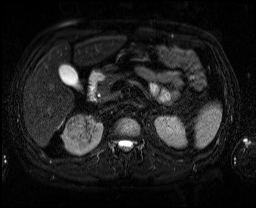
Picture 1: Axial slice of a fat-suppressed T2-weighted MRI.
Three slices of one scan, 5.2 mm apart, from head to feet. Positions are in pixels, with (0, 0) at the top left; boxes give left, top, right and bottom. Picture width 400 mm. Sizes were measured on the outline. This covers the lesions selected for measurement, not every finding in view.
Measured lesion: Tumor in the right kidney: 51 × 48 mm; <box>65 114 96 143</box>.
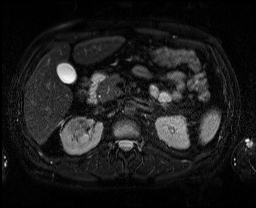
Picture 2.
Outer part of the tumor in the right kidney: 37 × 31 mm; <box>67 116 88 136</box>.
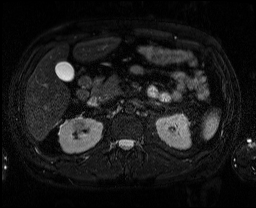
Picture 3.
The picture shows the outer part of the tumor in the right kidney, 21 × 21 mm; <box>73 119 85 130</box>.
Tissue diagnosis of the tumor in the right kidney: clear cell RCC.